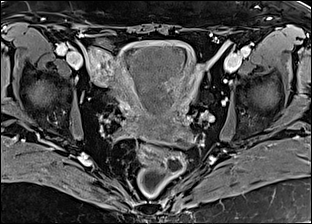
Picture 1: Post-contrast fat-suppressed T1-weighted MRI, axial slice. 251 mm wide.
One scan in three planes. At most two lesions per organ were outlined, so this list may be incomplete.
- Tumor-bearing uterus: 81 mm in long axis
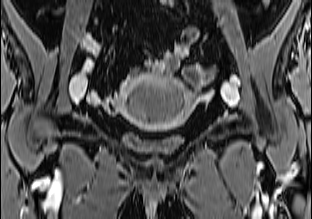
Picture 2: Coronal reformat of a post-contrast fat-suppressed T1-weighted MRI. 251 mm wide.
- Tumor-bearing uterus: 66 mm in long axis
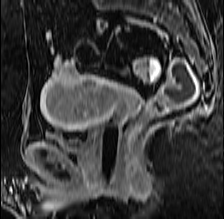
Picture 3: Sagittal reformat of a post-contrast fat-suppressed T1-weighted MRI. 180 mm wide.
- Tumor-bearing uterus: 78 × 43 mm
In three dimensions the tumor-bearing uterus is 81 × 64 × 44 mm (long axis, short axis, height), with a volume near 110 mL.
Tissue diagnosis of the tumor in the uterus: endometrial carcinoma, endometrioid type.